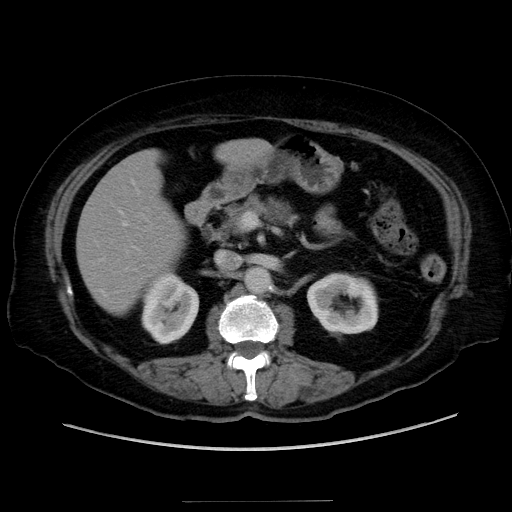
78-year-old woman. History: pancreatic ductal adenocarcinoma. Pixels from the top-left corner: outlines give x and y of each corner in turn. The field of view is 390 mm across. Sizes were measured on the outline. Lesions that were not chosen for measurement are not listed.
FINDINGS: The picture shows a pancreatic body mass, 3.4 cm in long axis; <outline>269 199 279 199 290 206 291 217 284 224 273 224 255 215 251 210 250 203 254 200 262 202</outline>.
Axial slice of a contrast-enhanced CT, soft-tissue window.